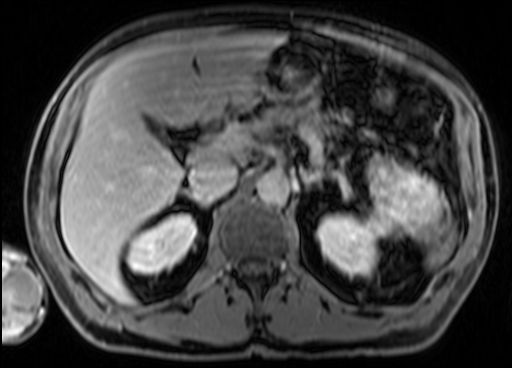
Post-contrast fat-suppressed T1-weighted MRI, axial slice.
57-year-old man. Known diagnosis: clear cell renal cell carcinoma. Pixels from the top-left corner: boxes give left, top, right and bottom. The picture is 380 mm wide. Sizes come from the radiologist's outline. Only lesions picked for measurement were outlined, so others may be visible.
The outer part of the tumor in the left kidney is seen (54 × 44 mm); <box>371 164 436 226</box>.